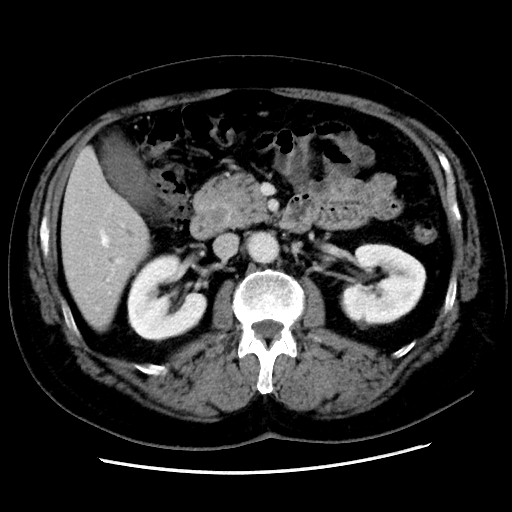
Axial slice of a contrast-enhanced CT, soft-tissue window (W 300, L 70).
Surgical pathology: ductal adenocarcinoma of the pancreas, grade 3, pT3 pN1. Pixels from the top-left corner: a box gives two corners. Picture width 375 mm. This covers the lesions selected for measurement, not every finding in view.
- Pancreatic head mass: 14 × 13 mm, mean 80 HU; box x1=209 y1=207 x2=227 y2=223